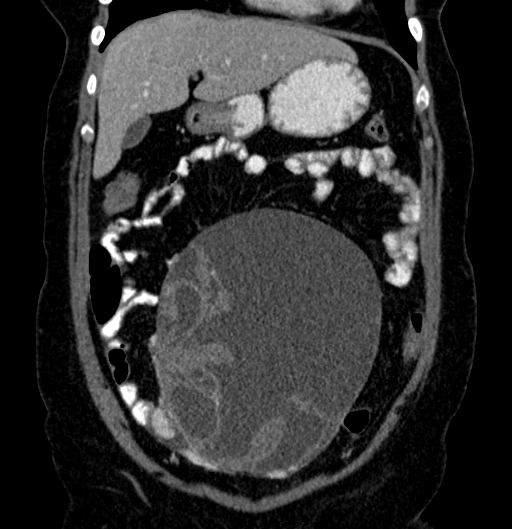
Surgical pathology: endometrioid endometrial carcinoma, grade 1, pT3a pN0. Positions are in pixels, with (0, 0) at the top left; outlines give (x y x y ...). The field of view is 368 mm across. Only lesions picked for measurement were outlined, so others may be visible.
FINDINGS: The picture shows the tumor-bearing uterus, 203 × 170 mm, mean 25 HU; outline (254 209 288 210 318 220 337 230 340 233 345 234 344 236 364 252 373 270 381 307 380 320 381 322 374 360 362 389 343 416 338 431 302 468 281 478 246 475 241 471 223 471 207 467 206 465 210 463 202 463 190 458 180 458 187 455 159 446 158 434 150 425 149 413 153 412 149 411 151 410 151 408 161 403 159 392 161 389 158 387 156 370 153 367 150 341 157 322 160 291 167 271 180 253 201 231 234 214).
Contrast-enhanced CT (venous phase), coronal reformat, soft-tissue window (W 450, L 110).